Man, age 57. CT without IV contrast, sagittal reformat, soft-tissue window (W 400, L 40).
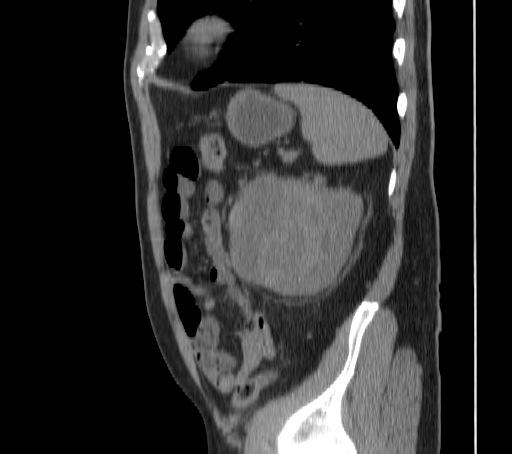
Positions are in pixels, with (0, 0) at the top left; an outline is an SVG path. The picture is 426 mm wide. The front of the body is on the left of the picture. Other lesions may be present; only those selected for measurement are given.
- Tumor in the left kidney: 98 × 88 mm; outline M271 173L290 180H304L327 199L332 214L323 251L316 269L302 280H289L281 284H254L243 280L233 266L229 216L235 199L256 177Z
The tumor in the left kidney proved to be clear cell RCC.